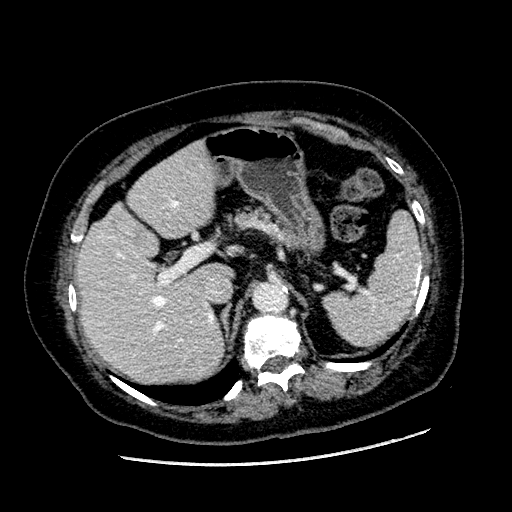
Picture 1: Axial slice of a venous-phase CT, soft-tissue window.
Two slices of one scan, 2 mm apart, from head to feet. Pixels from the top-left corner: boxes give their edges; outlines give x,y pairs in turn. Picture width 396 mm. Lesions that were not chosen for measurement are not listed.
- Edge of the mass in the pancreas: 1.2 cm in long axis; box (left=283, top=228, right=295, bottom=240)
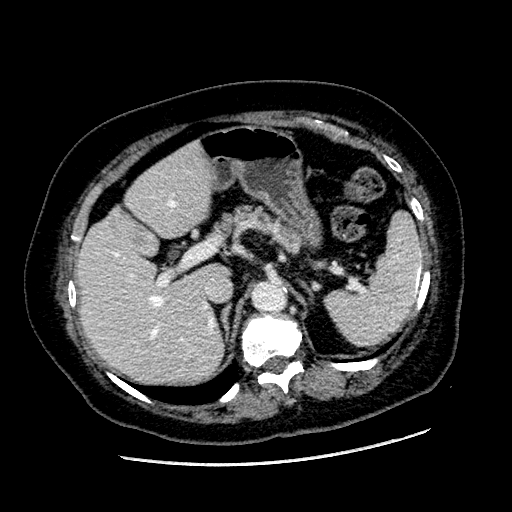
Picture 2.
- Mass in the pancreas: 3.0 cm in long axis; outline (272,221,277,221,292,228,300,238,300,246,291,246,276,237,269,229,269,223)